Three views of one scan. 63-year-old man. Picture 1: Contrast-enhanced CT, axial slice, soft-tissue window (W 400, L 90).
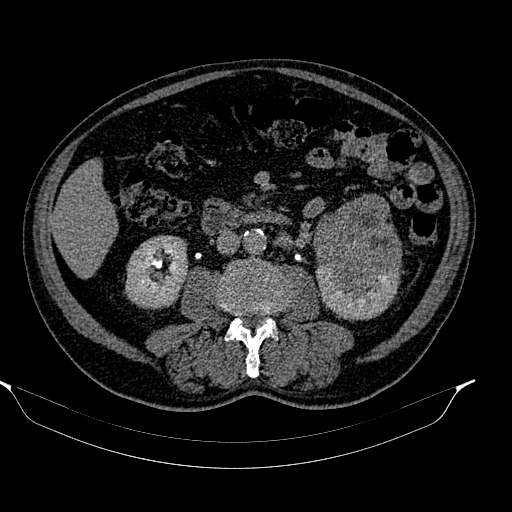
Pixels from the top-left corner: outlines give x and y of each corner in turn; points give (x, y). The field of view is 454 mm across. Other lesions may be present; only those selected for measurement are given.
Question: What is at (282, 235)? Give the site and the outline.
Answer: Retroperitoneal lymph node (no. 1), 21 × 16 mm, mean 40 HU; <outline>282 231 290 232 295 239 294 249 286 249 277 245 275 241 275 235</outline>.
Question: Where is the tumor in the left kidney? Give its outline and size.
Answer: <outline>374 194 382 197 389 208 401 246 401 259 392 272 379 277 370 288 360 292 348 292 335 284 328 267 318 258 314 247 314 231 325 213 363 195</outline>, 90 × 80 mm, averaging 55 HU.
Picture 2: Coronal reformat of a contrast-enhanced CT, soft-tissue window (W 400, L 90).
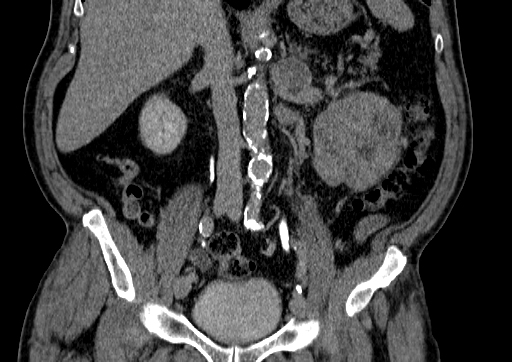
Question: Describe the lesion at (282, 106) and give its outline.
Answer: Retroperitoneal lymph node (no. 1), 26 × 19 mm, about 50 HU; <outline>280 101 285 103 293 110 296 114 297 118 295 124 289 125 285 128 278 126 279 120 277 119 275 113 273 112 275 103</outline>.
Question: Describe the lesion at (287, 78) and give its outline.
Answer: Retroperitoneal lymph node (no. 2), 32 mm in short axis, about 40 HU; <outline>284 58 304 59 311 70 310 92 288 92 281 87 271 72 275 61</outline>.
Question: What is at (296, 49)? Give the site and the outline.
Answer: Left adrenal lesion, 18 × 12 mm, mean 10 HU; <outline>293 46 301 46 307 53 307 57 305 58 295 58 288 53 289 49</outline>.
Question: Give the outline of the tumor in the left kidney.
Answer: <outline>349 93 366 93 385 98 401 117 399 158 386 175 364 190 354 190 343 182 327 185 318 175 313 161 315 119 333 101 342 100</outline>, 93 × 80 mm, averaging 55 HU.
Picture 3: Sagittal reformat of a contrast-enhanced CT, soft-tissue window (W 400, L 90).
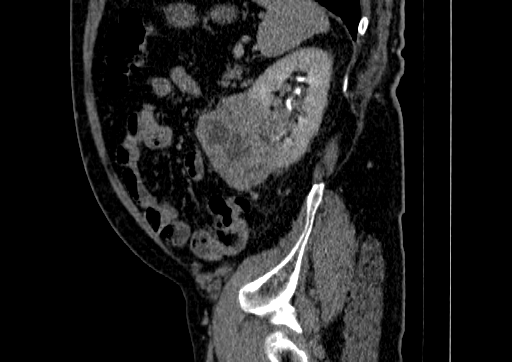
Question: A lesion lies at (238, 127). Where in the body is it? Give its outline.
Answer: Tumor in the left kidney, 92 × 84 mm, about 50 HU; <outline>235 93 251 93 263 98 278 96 293 115 290 119 295 122 279 132 272 141 280 144 276 163 273 166 279 170 268 174 250 190 230 187 208 161 196 136 197 118 219 107 222 98</outline>.
Over the whole scan the tumor in the left kidney measures 92 × 80 × 87 mm (long axis, short axis, height), about 270 mL.
Tissue diagnosis of the tumor in the left kidney: renal cell carcinoma of the clear cell type.